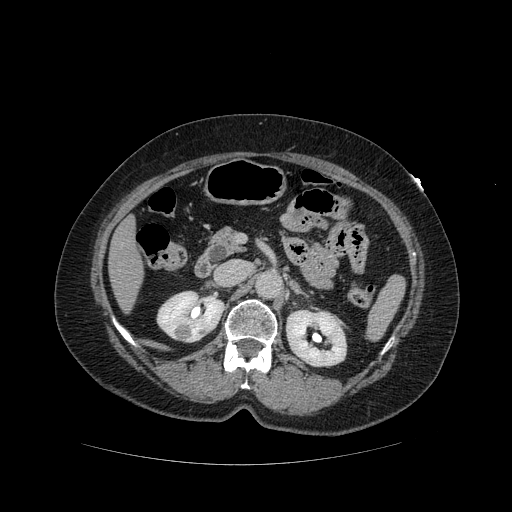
TECHNIQUE: Delayed-phase CT, axial slice, soft-tissue window (W 400, L 50).
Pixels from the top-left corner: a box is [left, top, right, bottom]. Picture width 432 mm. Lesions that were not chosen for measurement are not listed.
FINDINGS: The picture shows a mass in the right kidney, 16 mm in long axis, averaging 80 HU; box [174, 323, 191, 340].
IMPRESSION: Pathology of the mass in the right kidney: renal cell carcinoma of the clear cell type.